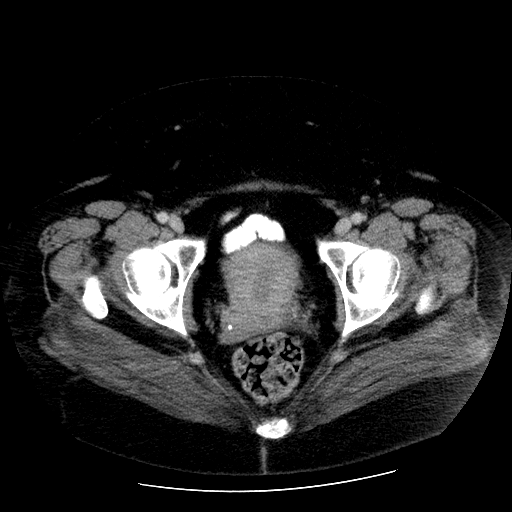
Picture 1: Axial slice of a contrast-enhanced CT, soft-tissue window (W 300, L 70).
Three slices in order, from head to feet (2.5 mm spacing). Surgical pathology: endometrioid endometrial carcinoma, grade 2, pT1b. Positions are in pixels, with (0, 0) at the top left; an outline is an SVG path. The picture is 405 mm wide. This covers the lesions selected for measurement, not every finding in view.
FINDINGS: The picture shows a tumor in the uterus, 3.5 × 1.8 cm, about 75 HU; outline M267 264L274 267L275 279L267 303L262 306H258L253 304L250 297L252 281L257 269Z.
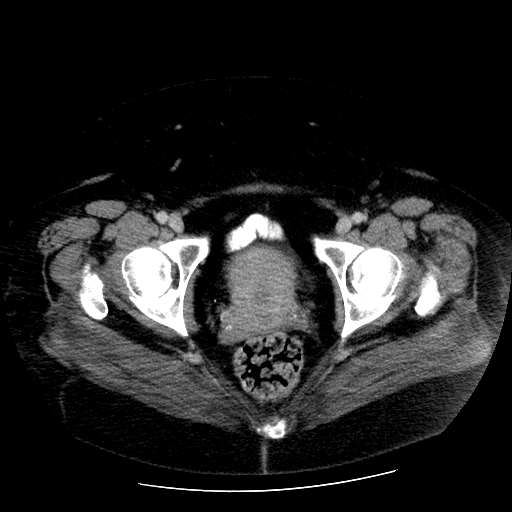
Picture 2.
FINDINGS: Edge of the tumor in the uterus: 2.8 × 1.7 cm; outline M264 278L267 279L272 283L273 287V295L267 309L262 312H257L253 311L251 307V294L256 282L259 279Z.
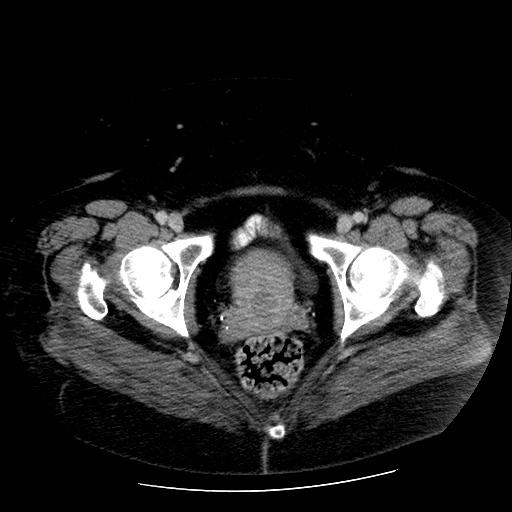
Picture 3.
FINDINGS: A tumor in the uterus is seen (2.6 × 2.4 cm, about 70 HU); outline M258 288L271 289L277 292L279 298V303L276 311L268 317L256 316L251 313L249 309V297Z.